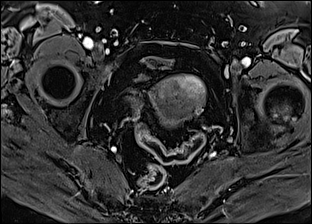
Picture 1: Oblique axial slice of a post-contrast fat-suppressed T1-weighted MRI.
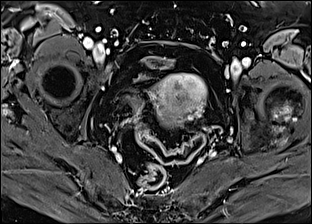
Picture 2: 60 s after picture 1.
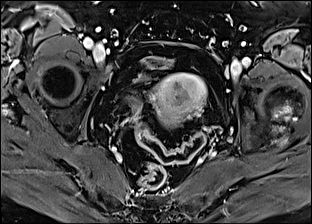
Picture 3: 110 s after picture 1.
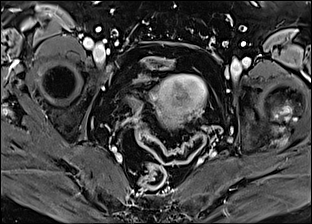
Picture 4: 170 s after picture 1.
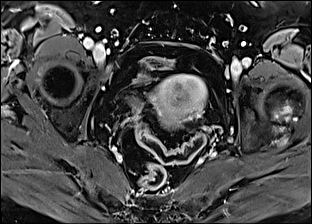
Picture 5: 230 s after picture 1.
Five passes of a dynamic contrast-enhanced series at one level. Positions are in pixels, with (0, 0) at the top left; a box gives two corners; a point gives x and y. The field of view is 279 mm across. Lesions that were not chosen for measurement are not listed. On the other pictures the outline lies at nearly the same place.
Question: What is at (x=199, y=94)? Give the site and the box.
Answer: Uterus with the tumor inside it; box x1=158 y1=74 x2=207 y2=119.
Tissue diagnosis of the uterus with the tumor inside it: endometrioid adenocarcinoma of the endometrium.